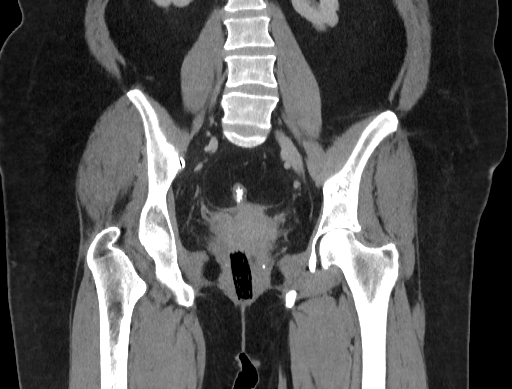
TECHNIQUE: Venous-phase CT, coronal reformat, soft-tissue window (W 400, L 50).
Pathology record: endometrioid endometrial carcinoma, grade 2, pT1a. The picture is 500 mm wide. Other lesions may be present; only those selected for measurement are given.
FINDINGS: The picture shows the uterus (wall and tumor together), 65 × 54 mm, about 60 HU.